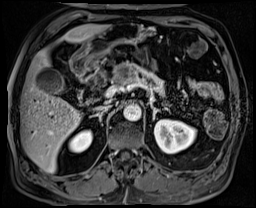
Picture 1: Post-contrast fat-suppressed T1-weighted MRI, axial slice.
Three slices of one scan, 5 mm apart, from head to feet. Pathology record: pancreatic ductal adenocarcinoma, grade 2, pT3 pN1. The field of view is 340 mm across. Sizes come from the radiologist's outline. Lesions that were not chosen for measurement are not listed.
FINDINGS: Pancreatic head mass: 30 × 24 mm.
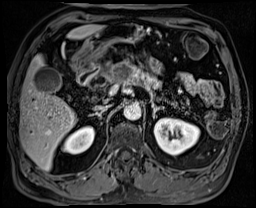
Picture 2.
FINDINGS: The picture shows a pancreatic head mass, 30 × 25 mm.
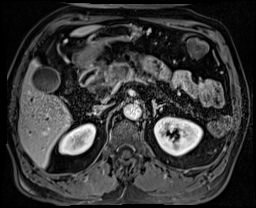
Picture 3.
FINDINGS: Pancreatic head mass: 26 × 23 mm.